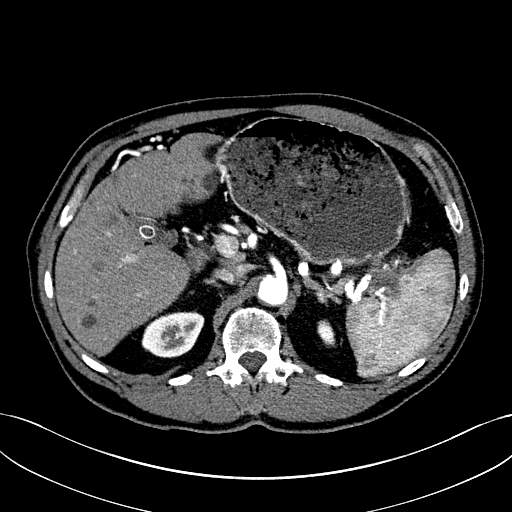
Picture 1: Contrast-enhanced CT (arterial phase), axial slice, soft-tissue window (W 300, L 70).
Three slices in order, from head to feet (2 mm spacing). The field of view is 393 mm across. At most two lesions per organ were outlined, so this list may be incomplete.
The picture shows a tumor in the tail of the pancreas, 43 × 30 mm, averaging 80 HU.
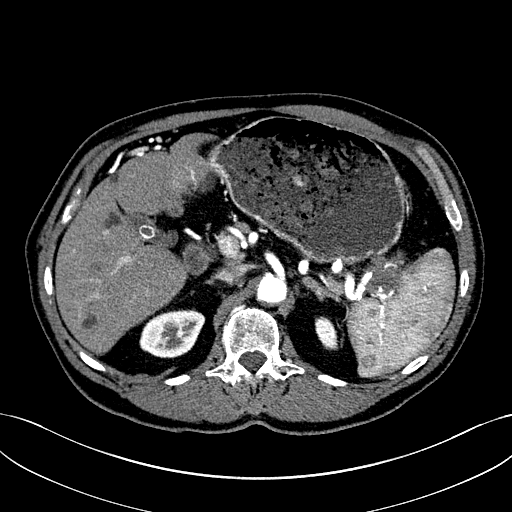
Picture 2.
The picture shows a tumor in the tail of the pancreas, 48 × 30 mm, averaging 90 HU.
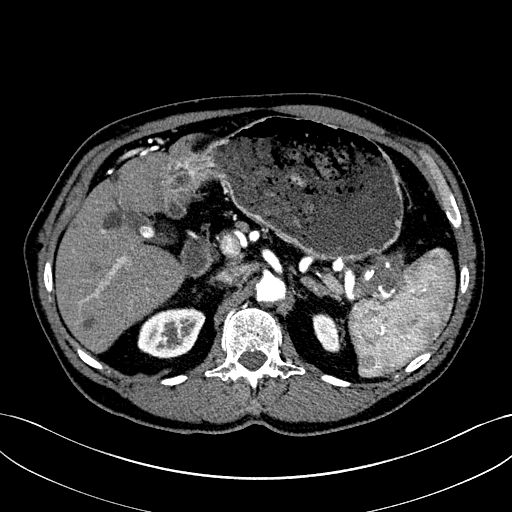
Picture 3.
A tumor in the tail of the pancreas is seen (52 mm in long axis, mean 80 HU).
Pathology of the tumor in the tail of the pancreas: ductal adenocarcinoma of the pancreas.